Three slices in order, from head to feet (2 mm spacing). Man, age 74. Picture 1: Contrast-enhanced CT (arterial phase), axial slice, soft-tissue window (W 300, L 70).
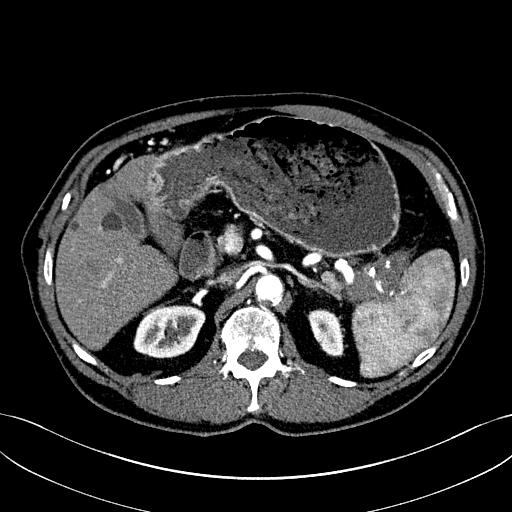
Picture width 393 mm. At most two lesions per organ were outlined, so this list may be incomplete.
FINDINGS: A pancreatic tail mass is seen (5.7 × 3.3 cm, about 75 HU).
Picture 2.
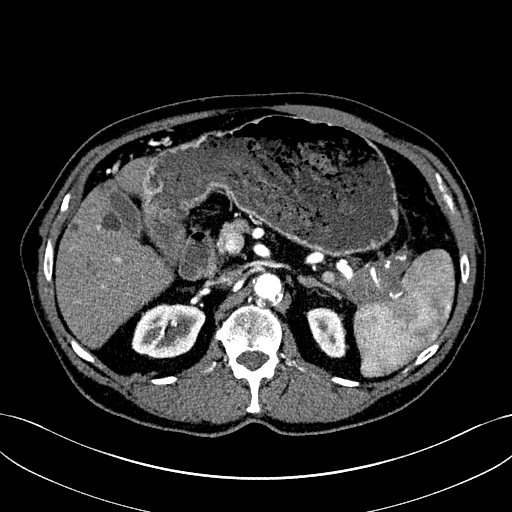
FINDINGS: A pancreatic tail mass is seen (5.6 × 3.5 cm, mean 75 HU).
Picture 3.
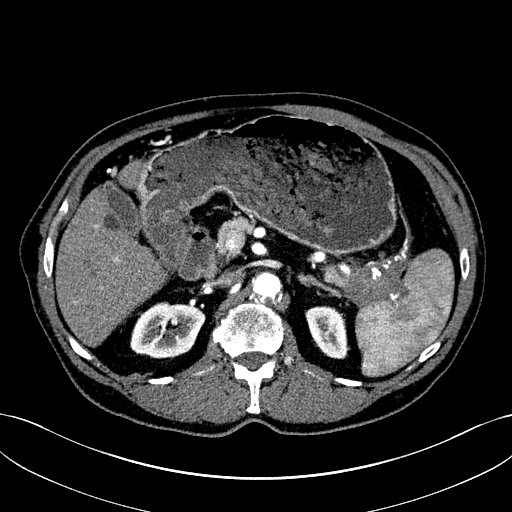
FINDINGS: Pancreatic tail mass: 5.7 × 3.6 cm, averaging 75 HU.
IMPRESSION: The pancreatic tail mass proved to be pancreatic ductal adenocarcinoma.